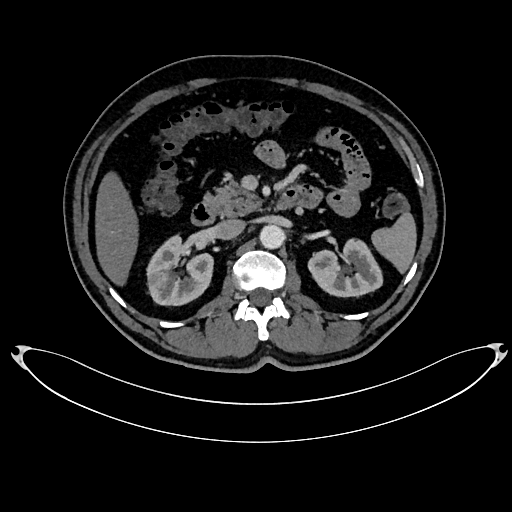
TECHNIQUE: Arterial-phase CT, axial slice, soft-tissue window (W 400, L 90).
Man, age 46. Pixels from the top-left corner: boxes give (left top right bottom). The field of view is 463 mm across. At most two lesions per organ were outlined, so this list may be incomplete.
FINDINGS: The edge of the tumor in the right kidney is seen (16 × 14 mm); box (150 271 167 286).